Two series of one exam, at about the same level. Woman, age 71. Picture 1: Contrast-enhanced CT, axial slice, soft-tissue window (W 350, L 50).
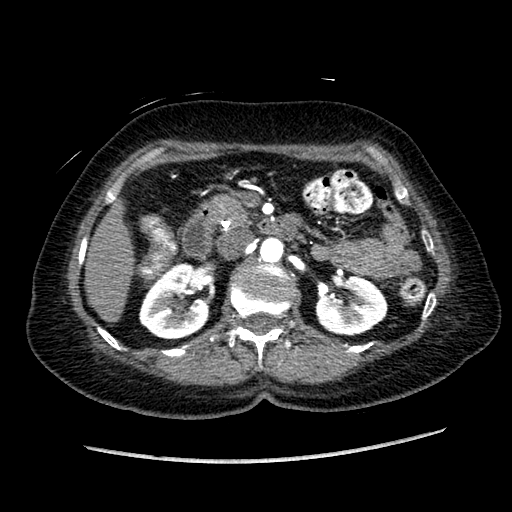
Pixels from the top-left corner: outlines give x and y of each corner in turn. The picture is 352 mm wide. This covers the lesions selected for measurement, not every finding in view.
FINDINGS: A tumor in the head of the pancreas is seen (32 × 16 mm, averaging 80 HU); <outline>215 193 224 193 236 198 241 202 249 216 249 223 247 227 243 228 236 227 233 225 231 221 223 217 222 211 213 203 213 197</outline>.
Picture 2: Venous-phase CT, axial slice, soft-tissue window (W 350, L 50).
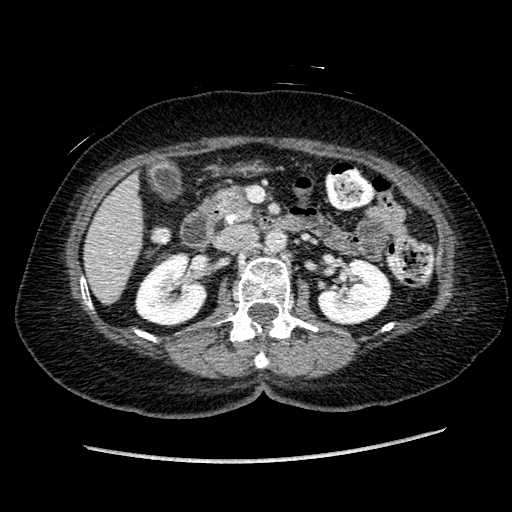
FINDINGS: A tumor in the head of the pancreas is seen (28 × 21 mm, mean 105 HU); <outline>234 186 240 187 242 189 245 200 251 205 251 213 250 215 245 219 237 219 236 215 225 213 223 212 220 208 220 203 217 198 218 192 223 189 227 189</outline>.
The tumor in the head of the pancreas measures 80 HU on picture 1 and 105 HU on picture 2 (venous phase).
IMPRESSION: Tissue diagnosis of the tumor in the head of the pancreas: pancreatic ductal adenocarcinoma.